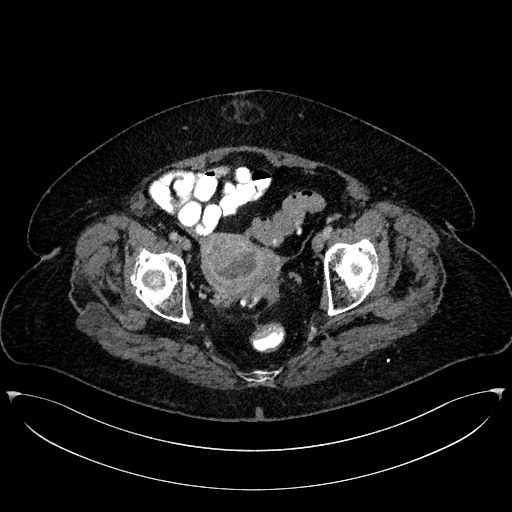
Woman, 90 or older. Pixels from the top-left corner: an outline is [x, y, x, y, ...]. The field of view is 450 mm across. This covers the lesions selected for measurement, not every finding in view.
[{"finding": "uterus with the tumor inside it", "details": "68 × 55 mm, averaging 70 HU", "outline": "[215, 233, 237, 233, 262, 246, 269, 254, 272, 262, 269, 278, 260, 285, 234, 294, 217, 291, 205, 276, 199, 263, 199, 247, 202, 241]"}]
The tumor in the uterus proved to be endometrial carcinoma, endometrioid type.
Axial slice of a contrast-enhanced CT (venous phase), soft-tissue window (W 360, L 60).